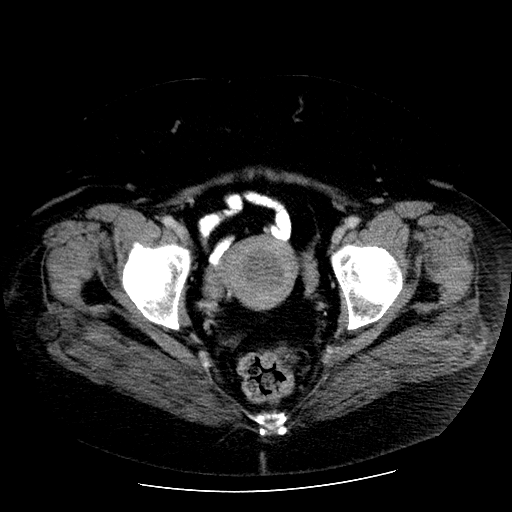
Picture 1: Axial slice of a contrast-enhanced CT, soft-tissue window (W 300, L 70).
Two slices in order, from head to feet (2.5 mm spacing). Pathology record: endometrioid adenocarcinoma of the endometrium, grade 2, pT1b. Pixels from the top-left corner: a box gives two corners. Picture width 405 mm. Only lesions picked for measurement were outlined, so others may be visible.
Measured lesion:
- Endometrial mass: 3.9 × 3.9 cm, mean 60 HU; box x1=239 y1=248 x2=287 y2=295
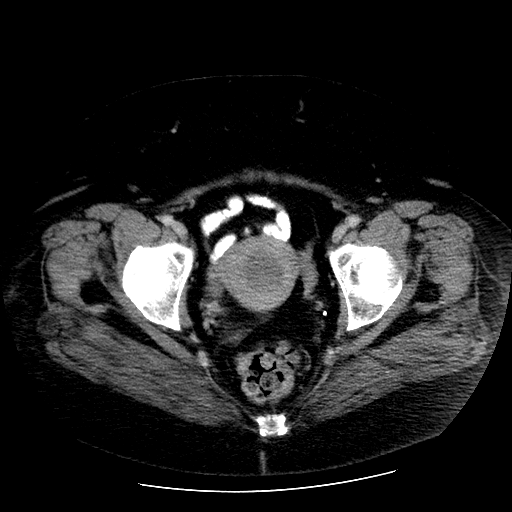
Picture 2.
- Endometrial mass: 3.7 × 3.5 cm, averaging 60 HU; box x1=241 y1=250 x2=286 y2=295